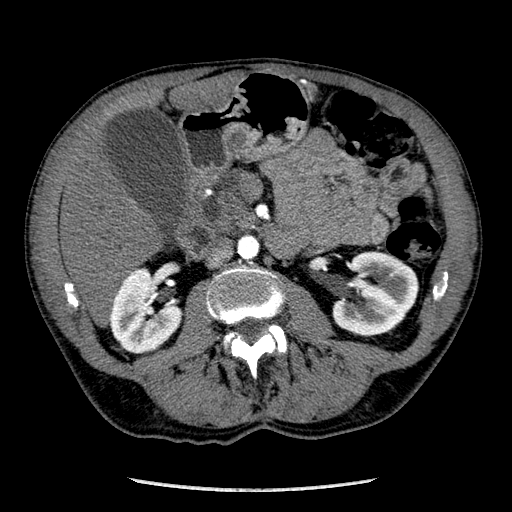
Picture 1: Axial slice of a contrast-enhanced CT (arterial phase), soft-tissue window (W 300, L 70). 360 mm wide.
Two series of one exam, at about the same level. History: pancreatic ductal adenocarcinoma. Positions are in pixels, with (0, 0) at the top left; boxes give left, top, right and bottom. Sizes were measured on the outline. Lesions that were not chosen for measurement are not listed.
A tumor in the head of the pancreas is seen (29 × 27 mm, mean 50 HU); <box>218 196 258 234</box>.
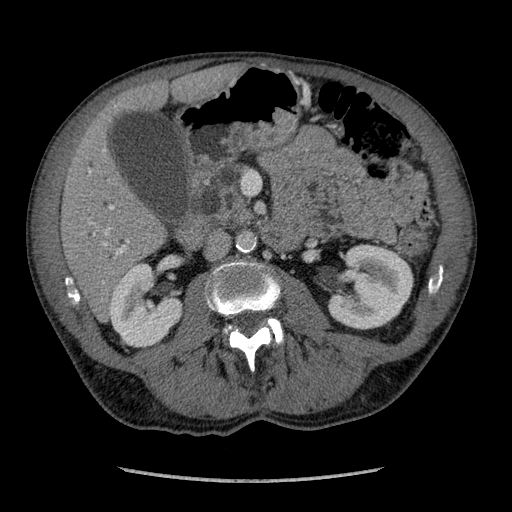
Picture 2: Axial slice of a contrast-enhanced CT (venous phase), soft-tissue window (W 450, L 110). 365 mm wide.
A tumor in the head of the pancreas is seen (28 mm in long axis, about 80 HU); <box>214 195 252 227</box>.
Mean attenuation of the tumor in the head of the pancreas: 50 HU on picture 1 (arterial phase) and 80 HU on picture 2 (venous phase).